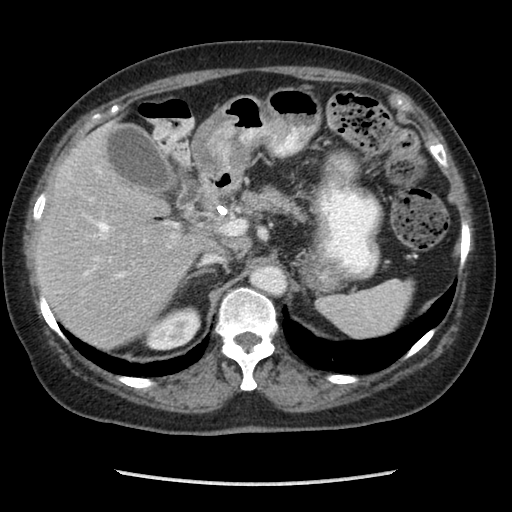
Picture 1: Contrast-enhanced CT, axial slice, soft-tissue window.
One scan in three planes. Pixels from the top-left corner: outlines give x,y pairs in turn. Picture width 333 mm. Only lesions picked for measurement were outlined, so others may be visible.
- Perihepatic lymph node: 14 mm in short axis; outline (220,236,240,236,247,237,251,244,251,247,245,255,241,257,238,257,229,246,222,243,219,237)
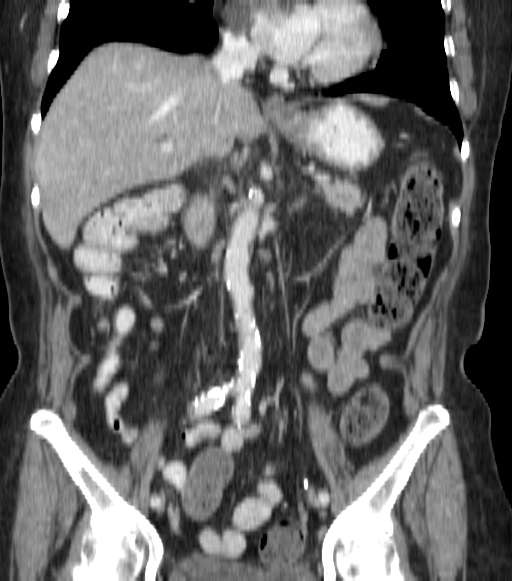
Picture 2: Contrast-enhanced CT, coronal reformat, soft-tissue window.
- Perihepatic lymph node: 13 × 11 mm; outline (235,152,245,152,249,154,248,159,242,169,239,170,235,168,236,162,232,155)
- Edge of the region outlined as the pancreatic duct: 10 mm in long axis; outline (335,194,343,194,346,196,343,197,335,197,332,195)
- Outer part of the hepatic lesion: 10 mm in long axis; outline (380,97,383,99,381,100,371,100,369,98)
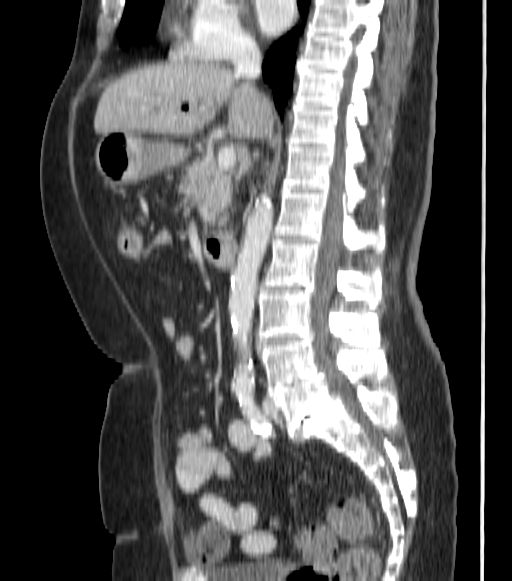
Picture 3: Contrast-enhanced CT, sagittal reformat, soft-tissue window.
- Perihepatic lymph node: 12 mm in short axis; outline (240,152,253,152,256,153,257,154,253,158,250,168,247,173,238,179,235,178,235,175,239,167,236,160,236,153)
Over the whole scan the perihepatic lymph node measures 22 × 14 × 18 mm (long axis, short axis, height), about 1.7 mL.